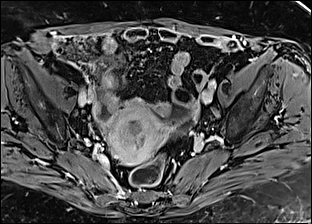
Picture 1: Axial slice of a post-contrast fat-suppressed T1-weighted MRI.
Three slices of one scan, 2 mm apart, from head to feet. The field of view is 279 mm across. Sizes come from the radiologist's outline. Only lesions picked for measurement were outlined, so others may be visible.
- Tumor-bearing uterus: 57 mm in long axis
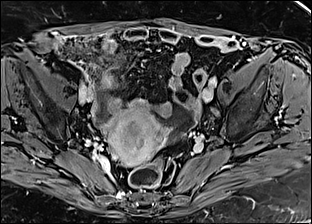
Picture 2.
- Tumor-bearing uterus: 55 mm in long axis
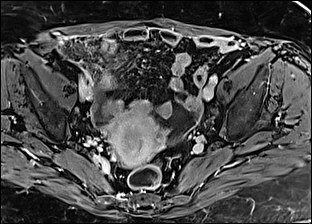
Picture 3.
- Tumor-bearing uterus: 53 × 52 mm
The tumor in the uterus proved to be endometrioid adenocarcinoma of the endometrium.